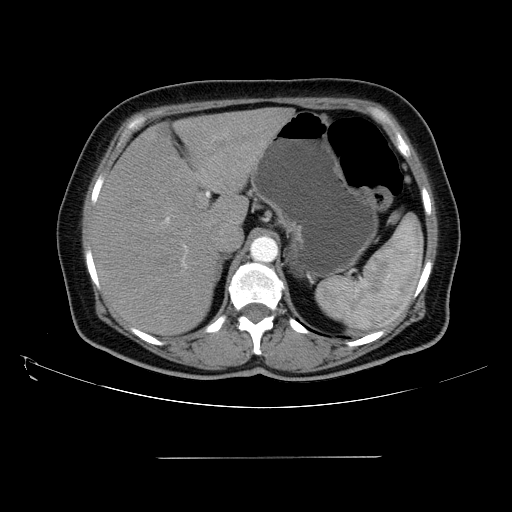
Picture 1: Axial slice of a contrast-enhanced CT, soft-tissue window.
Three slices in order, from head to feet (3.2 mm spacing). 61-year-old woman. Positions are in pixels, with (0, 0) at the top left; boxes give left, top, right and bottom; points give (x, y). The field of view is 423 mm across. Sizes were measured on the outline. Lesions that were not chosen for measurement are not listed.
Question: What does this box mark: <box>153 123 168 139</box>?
Answer: Hepatic lesion, 15 × 14 mm.
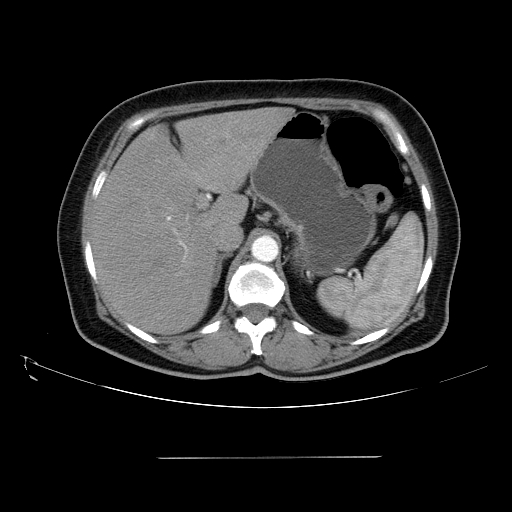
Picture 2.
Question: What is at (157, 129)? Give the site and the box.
Answer: Hepatic lesion, 14 mm in long axis; <box>155 123 168 139</box>.
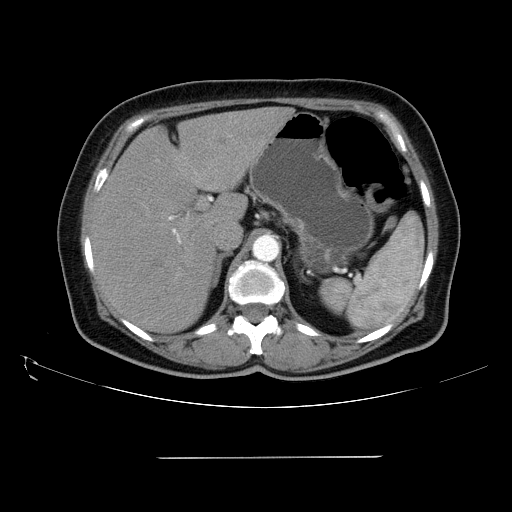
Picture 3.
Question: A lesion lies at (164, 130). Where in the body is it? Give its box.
Answer: Hepatic lesion, 12 mm in long axis; <box>156 124 167 137</box>.